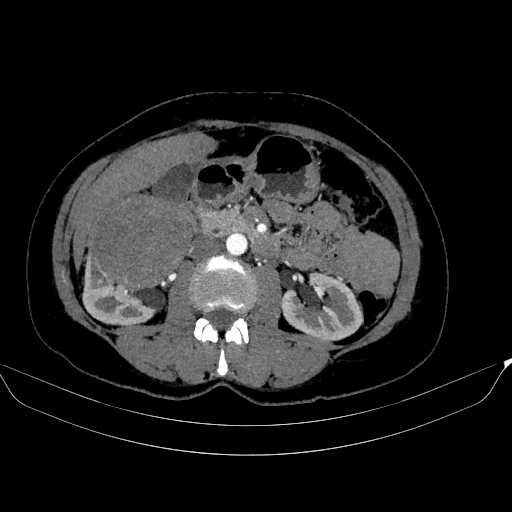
Picture 1: Axial slice of a contrast-enhanced CT (arterial phase), soft-tissue window (W 300, L 70).
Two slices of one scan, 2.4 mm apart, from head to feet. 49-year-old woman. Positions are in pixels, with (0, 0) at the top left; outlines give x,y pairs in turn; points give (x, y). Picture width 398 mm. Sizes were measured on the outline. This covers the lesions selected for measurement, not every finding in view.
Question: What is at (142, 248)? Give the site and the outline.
Answer: Tumor in the right kidney, 83 × 74 mm, mean 50 HU; outline (130,193,151,195,181,206,188,214,191,227,186,252,174,270,159,282,138,288,128,287,110,279,92,261,88,247,90,230,98,214,112,201).
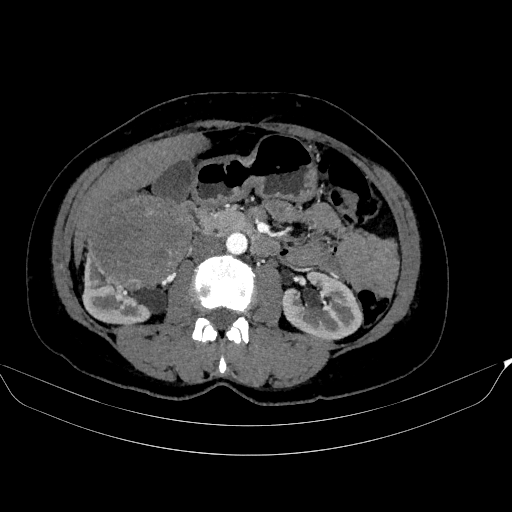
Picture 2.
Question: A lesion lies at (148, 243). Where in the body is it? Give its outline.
Answer: Tumor in the right kidney, 83 mm in long axis, about 50 HU; outline (130,190,152,194,179,205,187,213,190,221,189,242,179,263,159,282,142,288,130,288,116,281,91,258,88,248,89,230,97,213,114,195).
The tumor in the right kidney proved to be clear cell RCC.